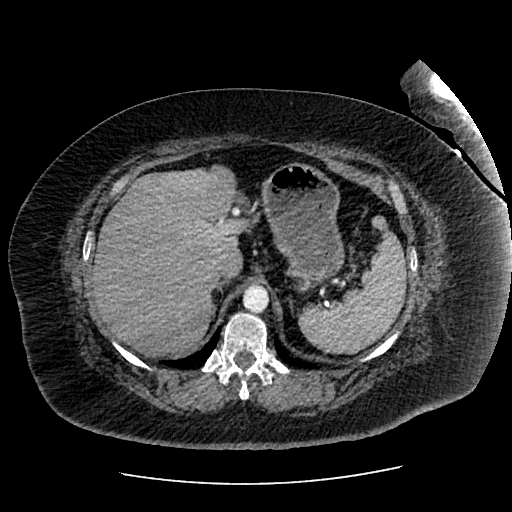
Picture 1: Axial slice of a contrast-enhanced CT, soft-tissue window.
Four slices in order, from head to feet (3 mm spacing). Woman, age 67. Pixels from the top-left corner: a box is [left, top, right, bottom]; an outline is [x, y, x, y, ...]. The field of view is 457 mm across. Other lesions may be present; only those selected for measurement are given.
- Lesion in the right adrenal gland (no. 1): 19 mm in long axis; outline [213, 287, 219, 287, 222, 292, 219, 305, 211, 306, 208, 301, 209, 291]
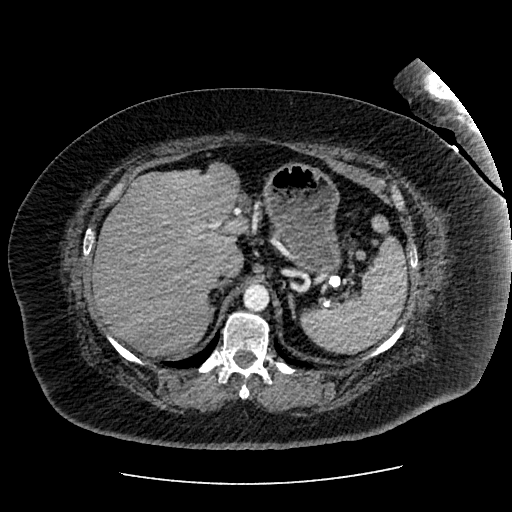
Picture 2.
- Lesion in the right adrenal gland (no. 1): 23 × 16 mm; outline [218, 286, 223, 291, 222, 300, 218, 308, 209, 309, 205, 304, 205, 294, 209, 287]
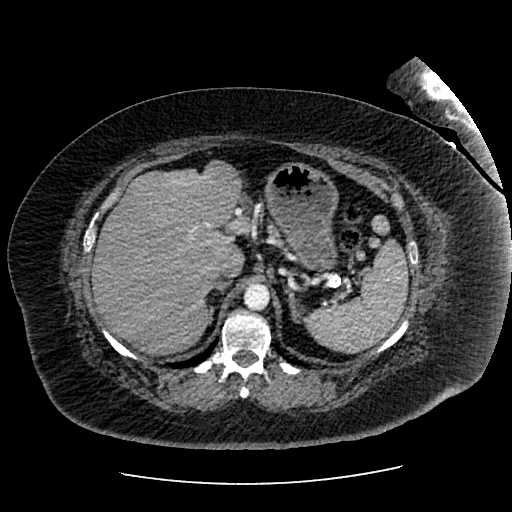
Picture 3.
- Lesion in the right adrenal gland (no. 1): 21 × 16 mm; outline [211, 287, 217, 287, 221, 289, 222, 294, 219, 305, 215, 308, 209, 308, 205, 302, 205, 294, 207, 289]
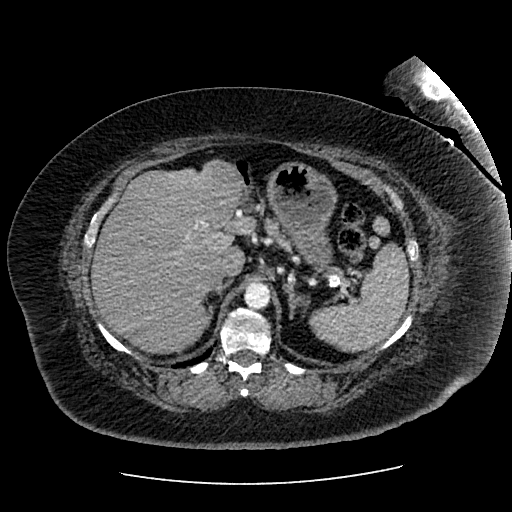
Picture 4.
- Lesion in the right adrenal gland (no. 2): 9 × 7 mm; box [205, 310, 213, 319]
- Lesion in the right adrenal gland (no. 1): 18 × 15 mm; outline [213, 288, 218, 289, 221, 296, 219, 305, 213, 308, 207, 306, 205, 300, 205, 293, 207, 290]